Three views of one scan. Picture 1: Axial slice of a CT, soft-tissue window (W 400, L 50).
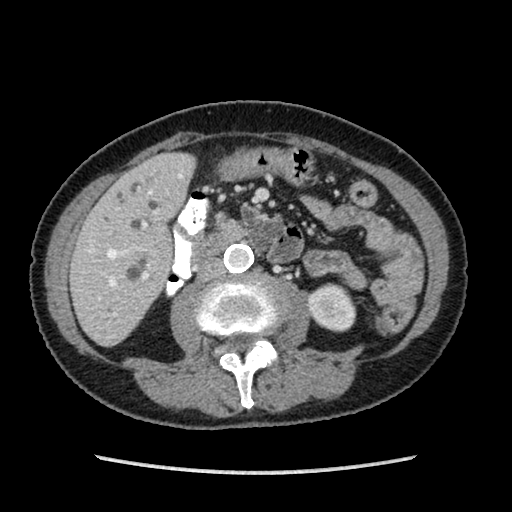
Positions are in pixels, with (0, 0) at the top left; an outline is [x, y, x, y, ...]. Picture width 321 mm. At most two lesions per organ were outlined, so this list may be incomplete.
[{"finding": "tumor in the pancreas", "details": "31 × 23 mm, averaging 30 HU", "outline": "[247, 207, 252, 208, 262, 219, 280, 222, 283, 225, 283, 230, 264, 252, 257, 255, 252, 248, 243, 217, 243, 211]"}]
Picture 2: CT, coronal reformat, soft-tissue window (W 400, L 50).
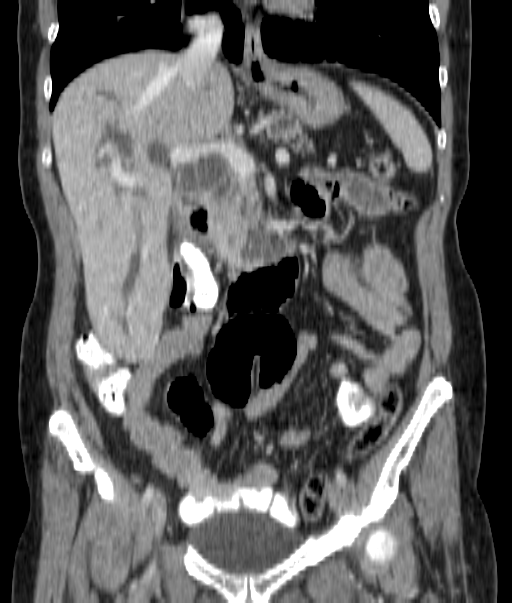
[{"finding": "tumor in the pancreas", "details": "27 × 23 mm, averaging 20 HU", "outline": "[253, 230, 268, 230, 272, 233, 278, 235, 279, 237, 284, 240, 286, 247, 283, 256, 280, 261, 272, 262, 266, 266, 260, 262, 252, 262, 250, 261, 246, 255, 251, 250, 246, 245, 247, 241, 251, 237, 250, 231]"}]
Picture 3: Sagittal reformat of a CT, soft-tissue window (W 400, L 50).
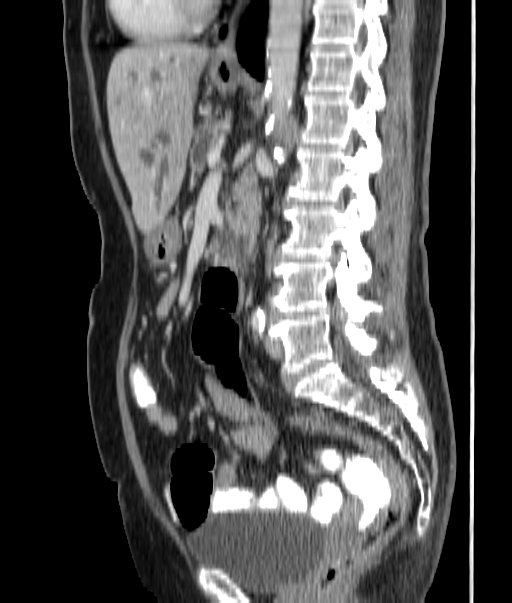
[{"finding": "tumor in the pancreas", "details": "28 mm in long axis, mean 30 HU", "outline": "[235, 230, 246, 235, 249, 241, 247, 251, 254, 255, 254, 257, 241, 267, 231, 267, 224, 262, 216, 261, 217, 255, 212, 250, 217, 246, 215, 236, 219, 231]"}]
Whole tumor in the pancreas: 31 × 23 × 24 mm (long axis, short axis, height); volume about 7.1 mL.
Tissue diagnosis of the tumor in the pancreas: pancreatic ductal adenocarcinoma.